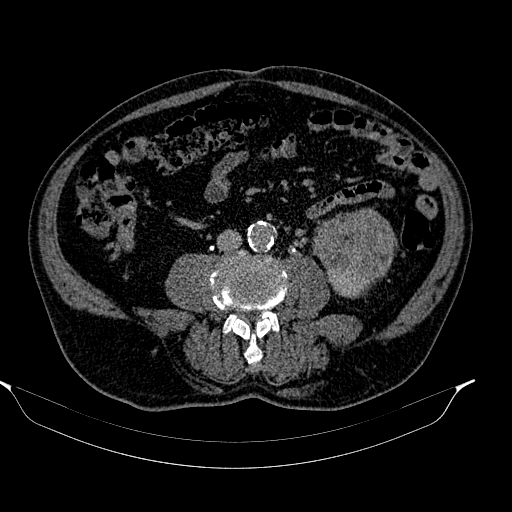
Contrast-enhanced CT, axial slice, soft-tissue window.
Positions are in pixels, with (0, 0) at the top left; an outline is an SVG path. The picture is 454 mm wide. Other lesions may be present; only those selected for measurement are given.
The picture shows a left renal mass, 76 × 60 mm; outline M367 208L375 210L389 224L395 241V252L389 270L380 277L367 278L325 267L319 261L312 242L316 226L346 210Z.
The left renal mass proved to be renal cell carcinoma of the clear cell type.